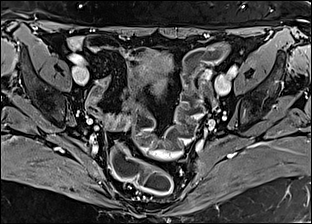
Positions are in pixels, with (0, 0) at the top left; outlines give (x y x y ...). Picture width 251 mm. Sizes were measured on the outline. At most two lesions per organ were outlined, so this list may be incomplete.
- Outer part of the uterus: 38 × 27 mm; outline (147 48 165 51 169 53 171 57 172 69 165 90 161 93 152 92 139 68 141 53)
Post-contrast fat-suppressed T1-weighted MRI, axial slice.